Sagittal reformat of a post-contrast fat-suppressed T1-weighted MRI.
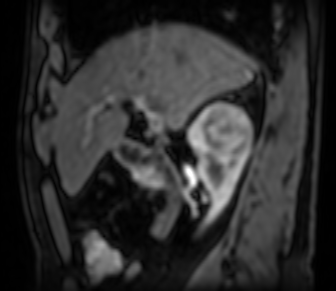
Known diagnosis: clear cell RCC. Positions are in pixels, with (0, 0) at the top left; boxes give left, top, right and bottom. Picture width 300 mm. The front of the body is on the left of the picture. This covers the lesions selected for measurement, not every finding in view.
Tumor in the right kidney: 61 × 48 mm; <box>186 101 253 156</box>.